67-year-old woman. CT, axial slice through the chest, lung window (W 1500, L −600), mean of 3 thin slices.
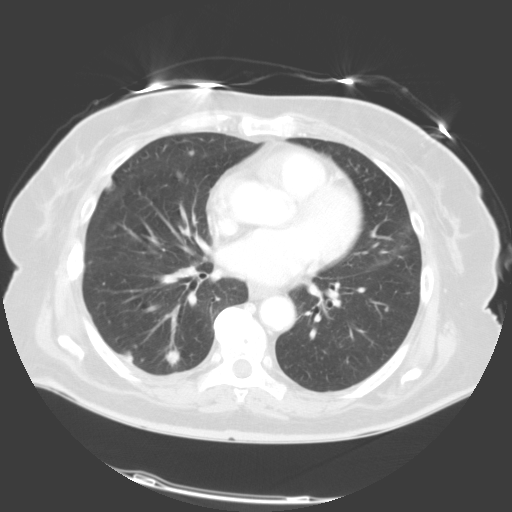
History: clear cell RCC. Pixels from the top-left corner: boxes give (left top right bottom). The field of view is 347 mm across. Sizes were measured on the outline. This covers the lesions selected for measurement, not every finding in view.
Selected for measurement:
- Lesion in the right lung: 10 × 10 mm; box (166 350 179 364)